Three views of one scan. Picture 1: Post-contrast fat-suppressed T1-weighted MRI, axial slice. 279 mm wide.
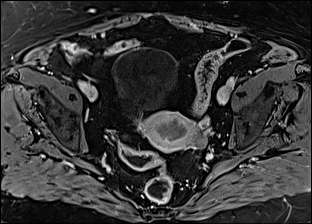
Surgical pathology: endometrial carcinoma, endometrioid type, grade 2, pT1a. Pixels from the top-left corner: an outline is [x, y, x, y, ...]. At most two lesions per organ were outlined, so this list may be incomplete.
The picture shows the tumor-bearing uterus, 51 × 39 mm; outline [178, 111, 196, 123, 198, 134, 189, 148, 166, 153, 155, 148, 143, 133, 144, 121, 157, 112].
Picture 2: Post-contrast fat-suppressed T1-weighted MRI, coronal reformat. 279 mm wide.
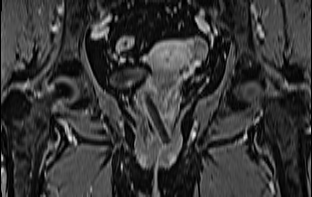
The tumor-bearing uterus is seen (55 × 36 mm); outline [169, 38, 178, 38, 195, 52, 192, 59, 180, 65, 181, 73, 169, 87, 168, 95, 156, 95, 152, 63, 146, 59, 156, 43].
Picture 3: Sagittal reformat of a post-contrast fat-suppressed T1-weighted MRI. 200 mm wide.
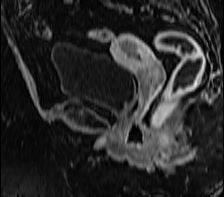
The picture shows the tumor-bearing uterus, 62 mm in long axis; outline [118, 34, 134, 34, 153, 52, 156, 64, 163, 76, 151, 95, 141, 95, 136, 76, 113, 59, 109, 47, 112, 38].
Over the whole scan the tumor-bearing uterus measures 51 × 39 × 56 mm (long axis, short axis, height), about 41 mL.